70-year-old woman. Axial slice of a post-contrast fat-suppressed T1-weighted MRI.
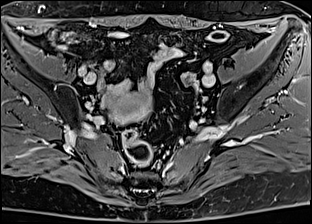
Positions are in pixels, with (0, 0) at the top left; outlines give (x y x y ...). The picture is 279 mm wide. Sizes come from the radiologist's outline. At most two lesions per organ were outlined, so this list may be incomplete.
[{"finding": "uterus", "details": "3.3 × 2.6 cm", "outline": "(125 94 136 94 141 96 146 100 147 105 147 112 144 117 126 123 120 123 114 120 112 114 112 107 120 96)"}]